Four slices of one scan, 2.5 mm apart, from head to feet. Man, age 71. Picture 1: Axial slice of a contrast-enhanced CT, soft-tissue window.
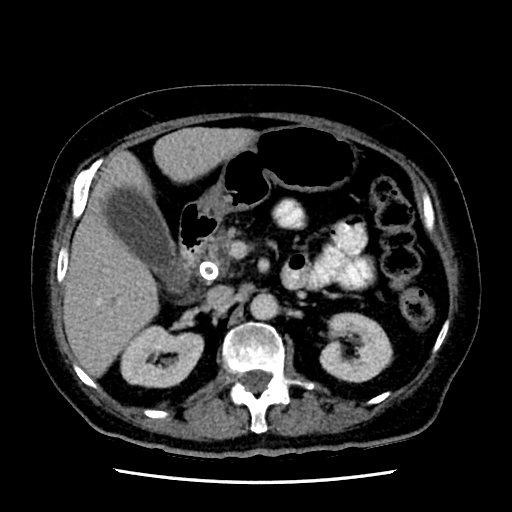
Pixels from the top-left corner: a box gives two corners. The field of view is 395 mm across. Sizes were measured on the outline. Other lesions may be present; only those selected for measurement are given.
- Outer part of the region outlined as the pancreatic duct: box x1=216 y1=240 x2=229 y2=264
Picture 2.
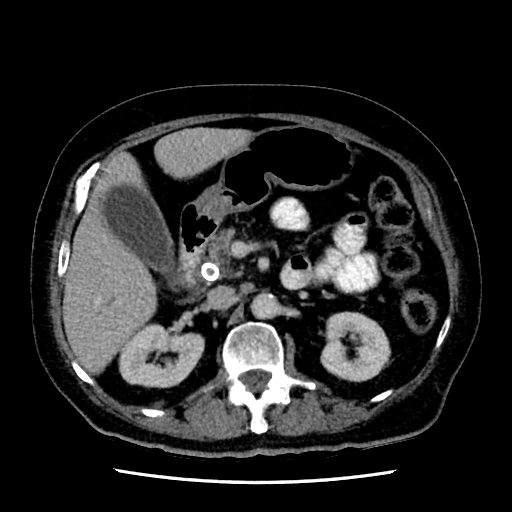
- Outer part of the region outlined as the pancreatic duct: box x1=216 y1=246 x2=230 y2=268
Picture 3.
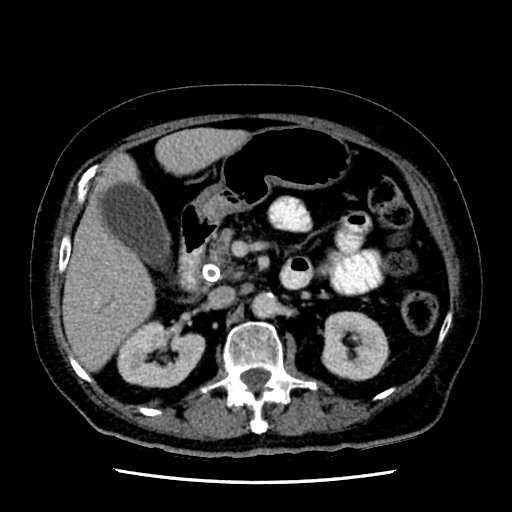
- Edge of the region outlined as the pancreatic duct: box x1=216 y1=250 x2=230 y2=270
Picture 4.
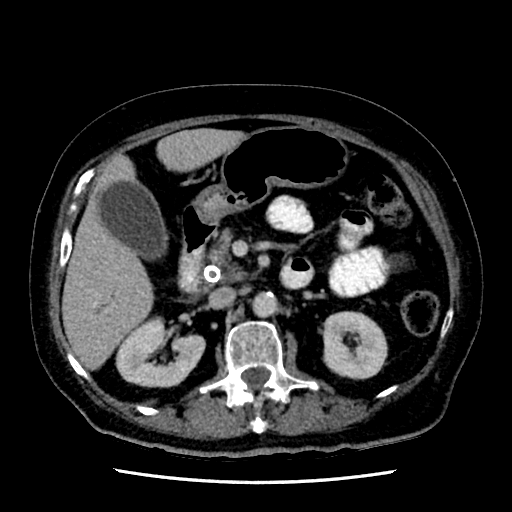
- Outer part of the region outlined as the pancreatic duct: box x1=218 y1=256 x2=230 y2=272